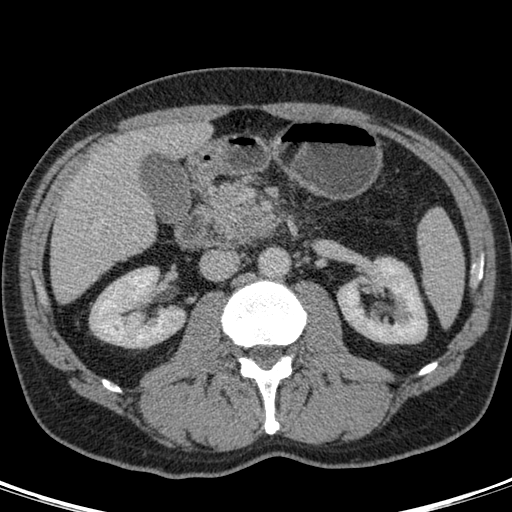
Contrast-enhanced CT (venous phase), axial slice, soft-tissue window, mean of 5 thin slices.
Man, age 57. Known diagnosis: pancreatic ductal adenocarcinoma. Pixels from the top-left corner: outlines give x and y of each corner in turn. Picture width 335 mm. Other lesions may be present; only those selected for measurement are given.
- Mass in the head of the pancreas: 48 × 34 mm; <outline>238 186 244 191 249 200 275 215 276 225 263 238 249 242 232 242 225 239 216 228 208 209 208 197 224 187</outline>